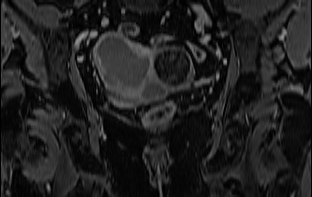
Coronal reformat of a post-contrast fat-suppressed T1-weighted MRI.
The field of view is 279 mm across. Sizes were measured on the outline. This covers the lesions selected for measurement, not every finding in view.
The tumor-bearing uterus is seen (93 × 62 mm).
Tissue diagnosis of the tumor in the uterus: endometrioid endometrial carcinoma.